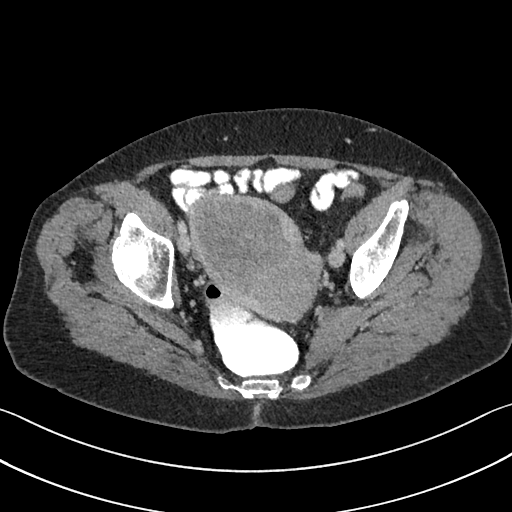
Venous-phase CT, axial slice, soft-tissue window (W 400, L 40).
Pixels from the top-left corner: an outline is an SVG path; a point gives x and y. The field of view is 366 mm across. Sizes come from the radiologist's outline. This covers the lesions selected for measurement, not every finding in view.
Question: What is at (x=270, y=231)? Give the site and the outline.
Answer: Uterus (wall and tumor together), 113 × 70 mm; outline M211 194L250 196L271 203L288 215L297 229L316 280L313 301L303 317L294 322L271 319L237 301L216 283L195 247L191 231L190 211L198 198Z.
Pathology of the tumor in the uterus: endometrial carcinoma, endometrioid type.